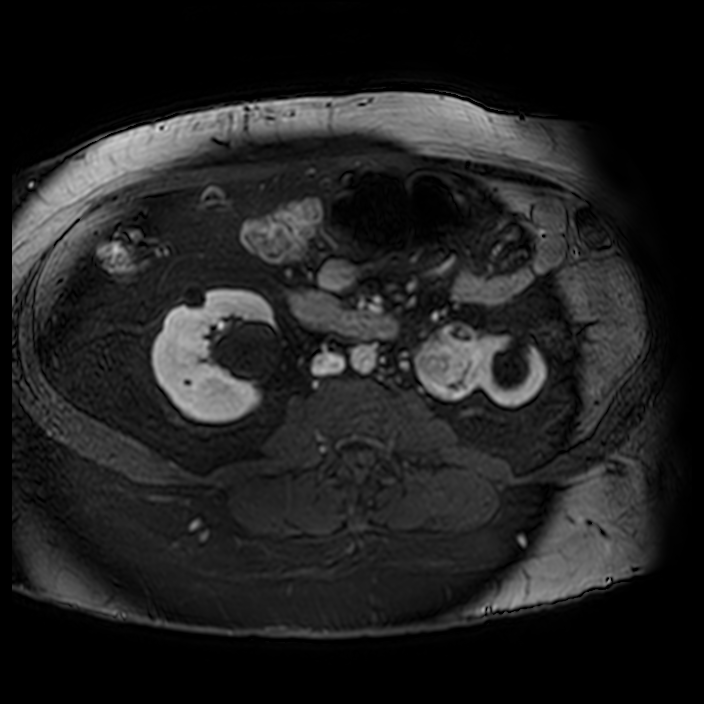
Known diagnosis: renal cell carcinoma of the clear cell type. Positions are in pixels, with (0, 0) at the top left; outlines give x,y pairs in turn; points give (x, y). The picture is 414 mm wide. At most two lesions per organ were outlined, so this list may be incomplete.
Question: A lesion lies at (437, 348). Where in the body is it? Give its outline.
Answer: Left renal mass, 4.8 cm in long axis; outline (463,320,477,326,483,335,483,368,478,380,466,394,455,398,440,398,429,393,421,382,416,367,417,353,438,329,453,321).
Axial slice of a post-contrast fat-suppressed T1-weighted MRI.